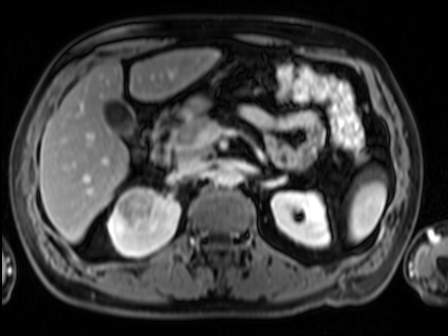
Axial slice of a post-contrast fat-suppressed T1-weighted MRI.
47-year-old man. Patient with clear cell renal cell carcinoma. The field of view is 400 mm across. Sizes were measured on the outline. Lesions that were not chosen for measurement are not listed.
Measured lesion: The picture shows a right renal mass, 44 mm in long axis.